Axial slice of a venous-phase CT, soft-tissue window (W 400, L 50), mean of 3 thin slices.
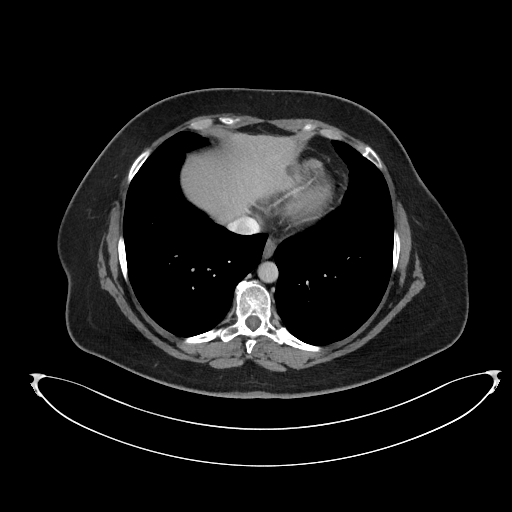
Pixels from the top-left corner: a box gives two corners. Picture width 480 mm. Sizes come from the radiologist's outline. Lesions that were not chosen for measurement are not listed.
Hepatic lesion: 12 mm in long axis, mean 20 HU; box x1=285 y1=164 x2=295 y2=175.